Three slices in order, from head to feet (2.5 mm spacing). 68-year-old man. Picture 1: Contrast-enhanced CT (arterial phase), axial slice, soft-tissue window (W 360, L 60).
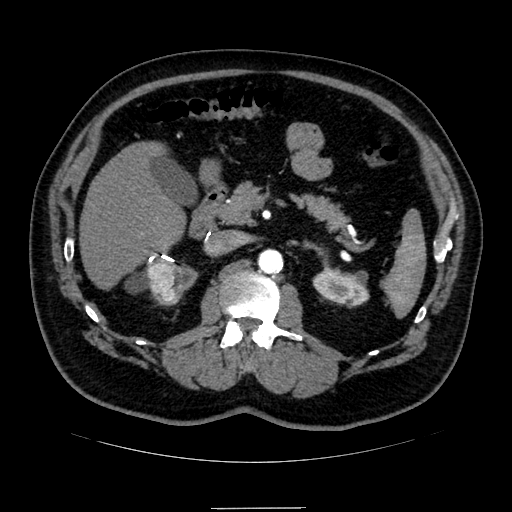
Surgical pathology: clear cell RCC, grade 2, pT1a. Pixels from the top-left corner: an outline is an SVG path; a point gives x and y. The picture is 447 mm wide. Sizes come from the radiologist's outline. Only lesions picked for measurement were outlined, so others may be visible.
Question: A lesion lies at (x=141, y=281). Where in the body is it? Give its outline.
Answer: Right renal mass, 23 mm in long axis, about 5 HU; outline M140 272L145 273L147 279V285L145 289L133 294L128 293L125 288V280L133 274Z.
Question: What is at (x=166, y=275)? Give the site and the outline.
Answer: Region outlined for the mass in the right kidney; outline M161 263L171 268L173 277L172 289L174 294L173 298L170 300H164L159 294L153 293L151 290L148 270L149 266L153 264Z.
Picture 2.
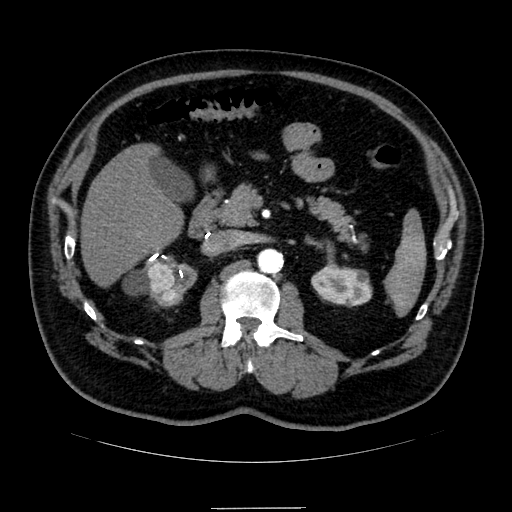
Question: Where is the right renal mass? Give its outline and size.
Answer: Outline M134 270H142L144 271L146 273L148 280V288L147 291L138 295L130 294L125 292L122 287V282L123 277L126 273Z, 25 × 23 mm, about 5 HU.
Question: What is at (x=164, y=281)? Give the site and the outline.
Answer: Region outlined for the mass in the right kidney; outline M155 264L165 265L171 269L172 272L173 282L172 287L174 290V295L171 299L166 300L162 299L160 294L152 292L150 287L151 281L148 276V272L149 268Z.
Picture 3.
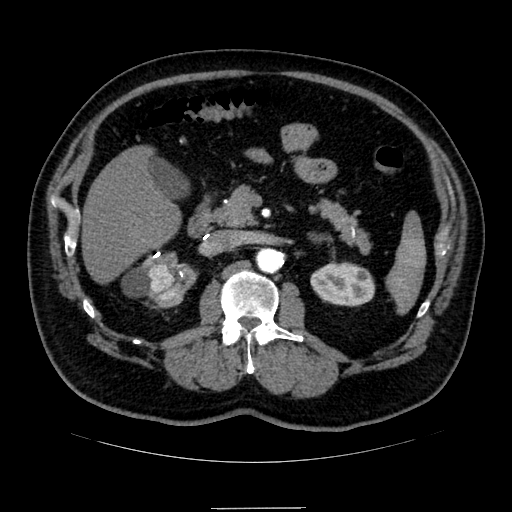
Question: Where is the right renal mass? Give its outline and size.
Answer: Outline M133 270L145 271L149 281V287L147 293L139 296H131L124 293L121 283L125 273Z, 26 mm in long axis, mean 10 HU.
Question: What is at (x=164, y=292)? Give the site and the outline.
Answer: Region outlined for the mass in the right kidney; outline M157 264L165 265L168 272L173 278V282L171 286L173 291V296L170 299L167 300L159 299L157 294L151 289V281L148 273L149 269Z.